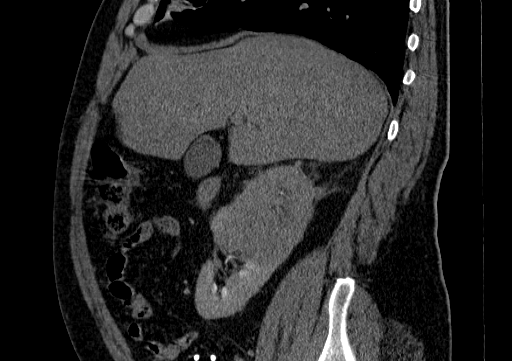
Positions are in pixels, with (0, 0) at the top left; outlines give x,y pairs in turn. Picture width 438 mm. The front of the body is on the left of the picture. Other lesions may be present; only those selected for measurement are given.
- Right renal mass: 9.9 × 7.4 cm, averaging 55 HU; outline (277,165,292,165,300,168,309,175,309,179,314,180,312,186,317,189,309,210,313,216,307,221,301,237,283,262,264,268,254,267,243,260,244,256,238,254,237,250,225,248,224,245,218,243,217,237,212,233,209,226,218,210,244,195,241,194,241,190,257,173)
Tissue diagnosis of the right renal mass: clear cell RCC.
Sagittal reformat of a delayed-phase CT, soft-tissue window (W 450, L 110).